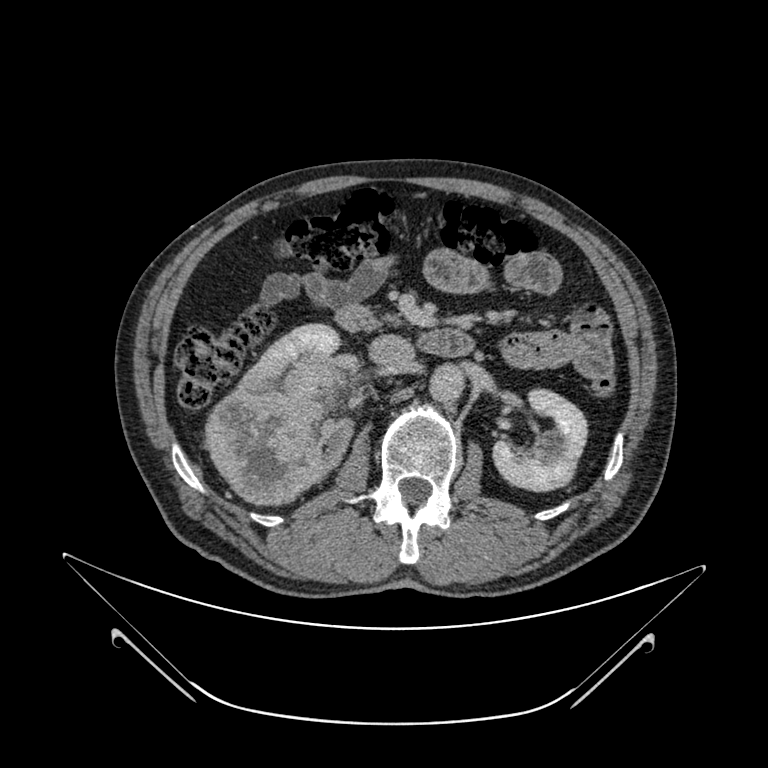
TECHNIQUE: Axial slice of a contrast-enhanced CT (venous phase), soft-tissue window (W 400, L 50).
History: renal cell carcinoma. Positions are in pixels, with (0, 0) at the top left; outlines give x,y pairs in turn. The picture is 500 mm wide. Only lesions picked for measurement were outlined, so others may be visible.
FINDINGS:
1. The outlined region in the right kidney is seen (106 × 84 mm); outline (311,357,336,366,343,382,341,411,351,423,350,442,340,461,324,476,286,502,263,505,241,498,229,487,206,451,204,431,212,413,234,390,245,372,264,359).
2. The picture shows a lesion in the left kidney, 28 × 24 mm; outline (550,430,562,430,565,431,570,439,570,449,567,456,561,464,556,466,543,466,537,464,534,458,534,443,538,435).